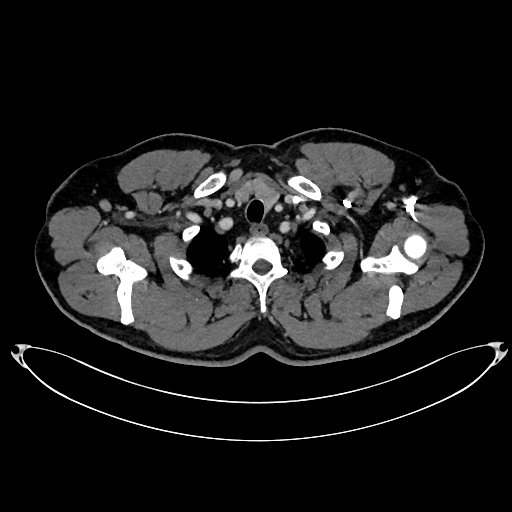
Picture 1: Contrast-enhanced CT (arterial phase), axial slice, soft-tissue window.
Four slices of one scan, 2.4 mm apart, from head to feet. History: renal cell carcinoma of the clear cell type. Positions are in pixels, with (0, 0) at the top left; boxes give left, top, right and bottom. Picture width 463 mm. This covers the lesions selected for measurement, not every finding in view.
Outer part of the axillary lymph node: 5 mm in short axis; <box>399 184 405 190</box>.
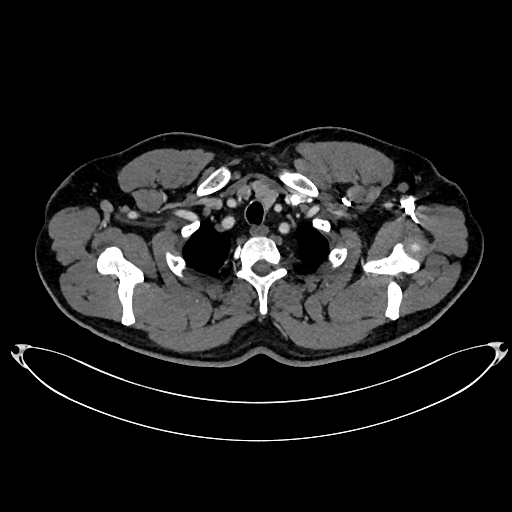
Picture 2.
The picture shows an axillary lymph node, 12 × 8 mm; <box>396 183 408 191</box>.
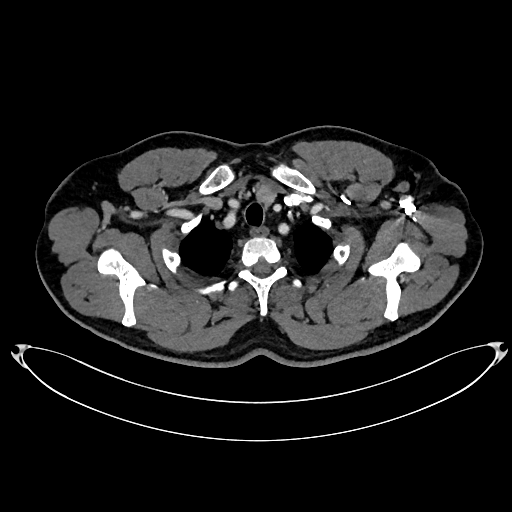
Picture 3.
An axillary lymph node is seen (10 mm in short axis); <box>393 181 409 191</box>.
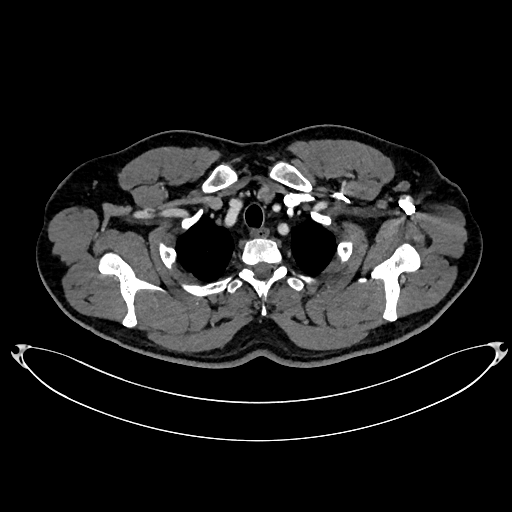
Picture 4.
The picture shows an axillary lymph node, 15 × 9 mm; <box>394 181 409 190</box>.